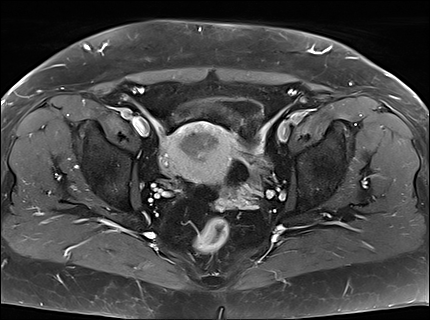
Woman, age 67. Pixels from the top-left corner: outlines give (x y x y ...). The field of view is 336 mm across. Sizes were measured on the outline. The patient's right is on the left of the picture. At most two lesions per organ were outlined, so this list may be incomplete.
The picture shows the uterus (wall and tumor together), 5.2 × 4.8 cm; outline (199 121 212 123 228 132 232 142 232 156 222 176 214 181 197 182 175 171 168 142 173 132 183 125).
The tumor in the uterus proved to be endometrioid adenocarcinoma of the endometrium.
Post-contrast fat-suppressed T1-weighted MRI, axial slice.